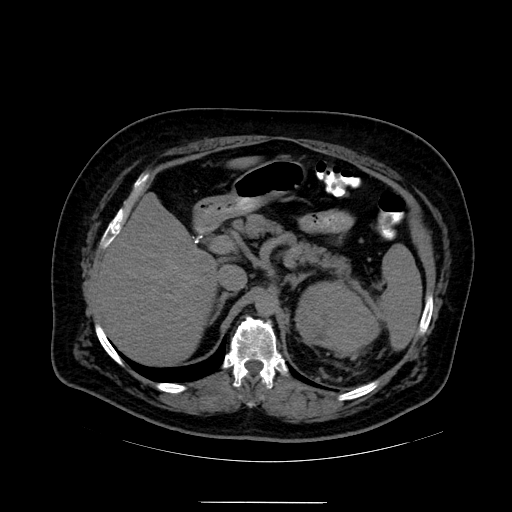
Picture 1: Axial slice of a contrast-enhanced CT (delayed phase), soft-tissue window (W 400, L 90).
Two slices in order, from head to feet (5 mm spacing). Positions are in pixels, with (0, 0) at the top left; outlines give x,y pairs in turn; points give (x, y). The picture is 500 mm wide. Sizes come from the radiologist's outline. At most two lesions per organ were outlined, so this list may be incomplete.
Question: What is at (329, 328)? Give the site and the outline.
Answer: Left renal mass, 84 mm in long axis, averaging 60 HU; outline (332,280,347,285,375,316,379,330,375,338,349,355,307,342,297,329,296,313,303,293,311,284).
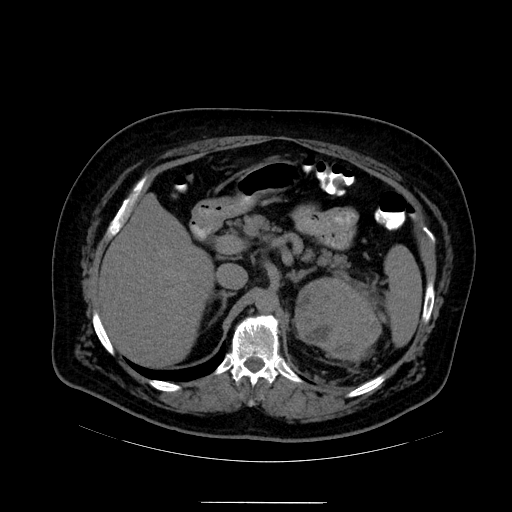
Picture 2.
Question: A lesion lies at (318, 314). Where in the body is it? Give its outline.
Answer: Left renal mass, 94 mm in long axis, mean 55 HU; outline (326,277,346,277,366,282,375,288,380,331,371,355,361,359,337,357,300,337,296,325,295,309,298,294,304,285).
Tissue diagnosis of the left renal mass: renal cell carcinoma of the clear cell type.